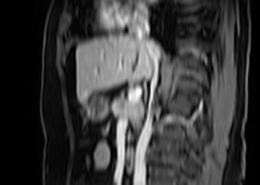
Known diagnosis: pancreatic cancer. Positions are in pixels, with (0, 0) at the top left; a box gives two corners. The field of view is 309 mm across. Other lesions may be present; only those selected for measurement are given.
Selected for measurement: A mass in the pancreas is seen (25 × 21 mm); box x1=115 y1=101 x2=134 y2=117.
Post-contrast fat-suppressed T1-weighted MRI, sagittal reformat.